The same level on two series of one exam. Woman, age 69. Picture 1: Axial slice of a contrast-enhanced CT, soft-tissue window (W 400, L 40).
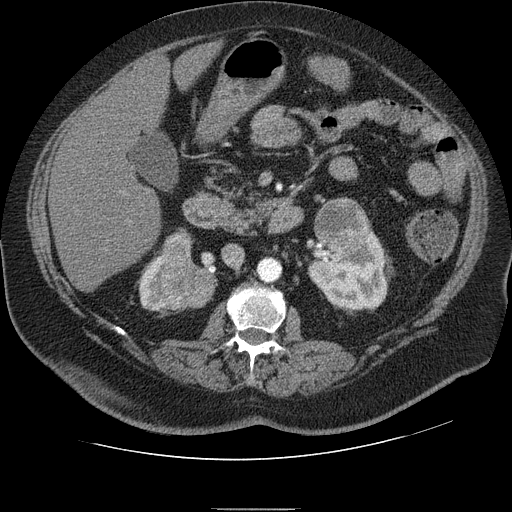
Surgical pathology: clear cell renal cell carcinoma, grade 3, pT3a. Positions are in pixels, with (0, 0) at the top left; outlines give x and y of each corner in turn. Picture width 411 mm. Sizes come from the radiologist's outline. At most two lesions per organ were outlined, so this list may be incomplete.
- Tumor in the right kidney: 63 mm in long axis, about 75 HU; <outline>173 233 182 233 187 236 190 246 189 255 194 263 211 277 212 290 200 306 175 307 166 304 162 296 161 272 165 260 163 245</outline>
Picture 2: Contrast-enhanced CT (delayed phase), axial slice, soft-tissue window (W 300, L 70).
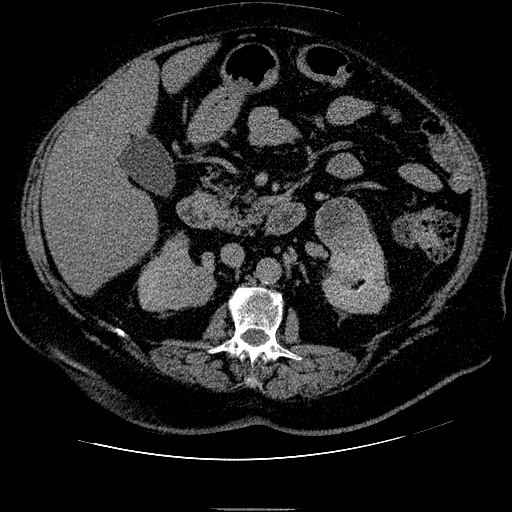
- Tumor in the right kidney: 58 mm in long axis, averaging 60 HU; <outline>174 239 185 243 191 263 214 278 213 294 202 305 170 308 159 296 159 277 164 254</outline>
The tumor in the right kidney measures 75 HU on picture 1 and 60 HU on picture 2 (delayed phase).